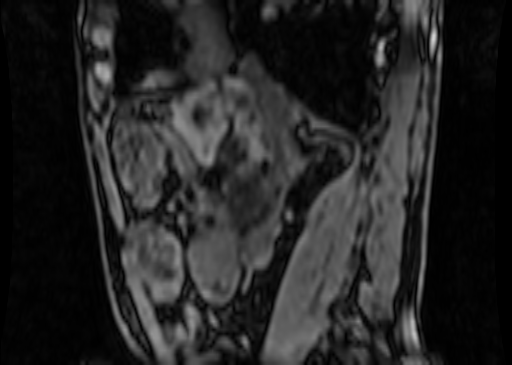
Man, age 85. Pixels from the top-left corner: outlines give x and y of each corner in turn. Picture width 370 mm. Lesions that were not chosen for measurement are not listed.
- Mass in the pancreas: 49 mm in long axis; <outline>229 232 232 234 230 239 237 242 232 271 236 276 228 284 213 287 209 293 201 293 201 283 194 280 187 259 189 245 198 236</outline>
Fat-suppressed T1-weighted MRI, sagittal reformat.